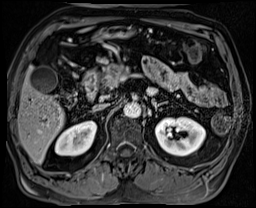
Post-contrast fat-suppressed T1-weighted MRI, axial slice.
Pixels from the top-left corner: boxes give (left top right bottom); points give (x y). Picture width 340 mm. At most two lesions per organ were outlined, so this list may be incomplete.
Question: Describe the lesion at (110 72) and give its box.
Answer: Tumor in the head of the pancreas, 2.1 × 2.0 cm; box (108 64 121 78).
Pathology of the tumor in the head of the pancreas: pancreatic ductal adenocarcinoma.